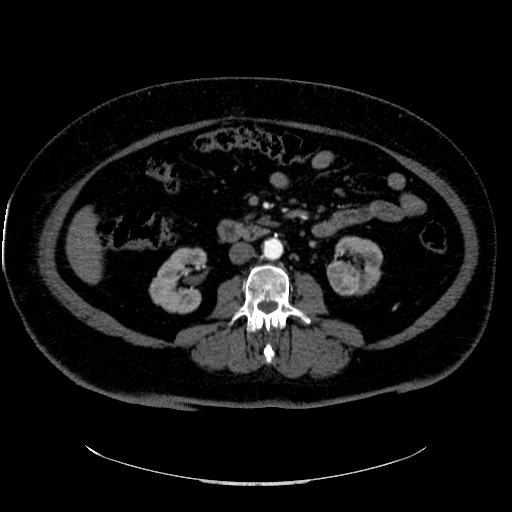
Picture 1: Arterial-phase CT, axial slice, soft-tissue window (W 400, L 90), mean of 3 thin slices.
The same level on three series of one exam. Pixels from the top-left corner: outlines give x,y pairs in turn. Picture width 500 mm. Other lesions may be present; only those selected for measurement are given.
The picture shows a mass in the left kidney, 3.7 × 3.1 cm, averaging 80 HU; outline (341,260,348,262,356,267,360,274,360,283,358,289,353,293,350,294,342,294,337,292,331,286,328,279,327,269,332,262).
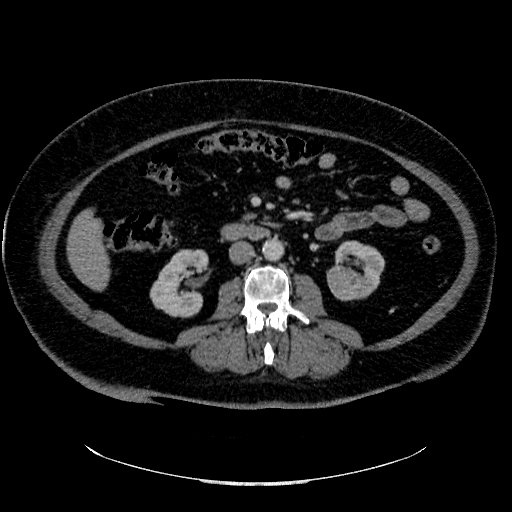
Picture 2: Venous-phase CT, axial slice, soft-tissue window (W 360, L 60).
A mass in the left kidney is seen (3.8 × 3.1 cm, about 65 HU); outline (342,266,355,271,359,274,361,285,359,293,353,299,344,300,338,298,331,292,327,280,327,273,331,268).
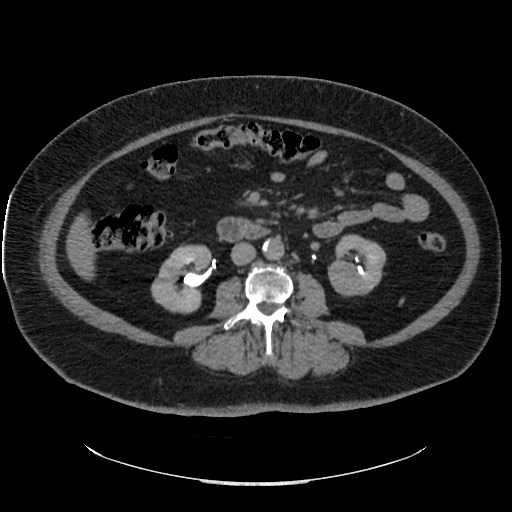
Picture 3: Contrast-enhanced CT (delayed phase), axial slice, soft-tissue window (W 400, L 40), mean of 3 thin slices.
A mass in the left kidney is seen (4.1 cm in long axis, mean 45 HU); outline (336,260,353,264,365,281,363,291,355,294,345,294,336,290,329,279,329,266).
Mean attenuation of the mass in the left kidney: 80 HU on picture 1 (arterial phase), 65 HU on picture 2 (venous phase) and 45 HU on picture 3 (delayed phase).
The mass in the left kidney proved to be renal cell carcinoma of the clear cell type.